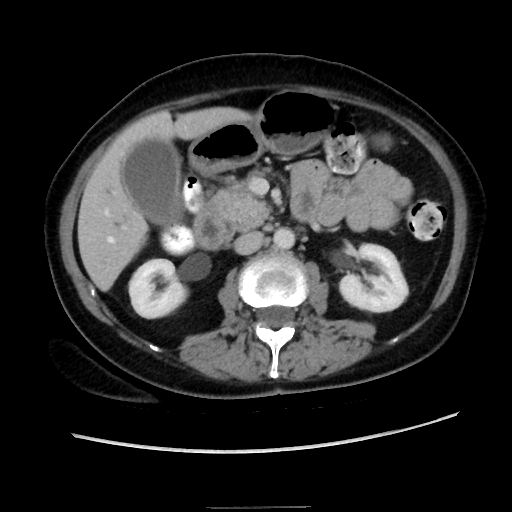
Picture 1: Contrast-enhanced CT (venous phase), axial slice, soft-tissue window.
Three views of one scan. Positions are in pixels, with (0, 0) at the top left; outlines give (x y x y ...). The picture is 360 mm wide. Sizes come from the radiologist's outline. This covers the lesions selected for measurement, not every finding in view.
Selected for measurement:
- Mass in the head of the pancreas: 43 mm in long axis; outline (236 183 244 183 260 202 270 206 270 211 260 227 237 228 224 214 210 206 211 197 217 191)
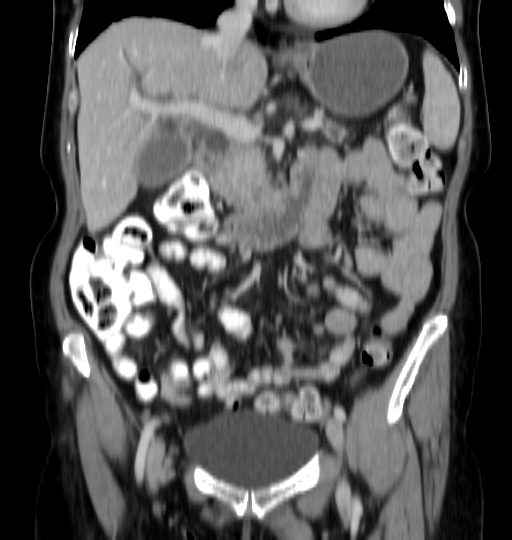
Picture 2: Coronal reformat of a venous-phase CT, soft-tissue window (W 360, L 60).
- Mass in the head of the pancreas: 48 × 30 mm; outline (228 149 259 149 265 154 269 172 266 176 273 186 215 187 211 183 210 172 219 169 222 164 211 157 222 156)
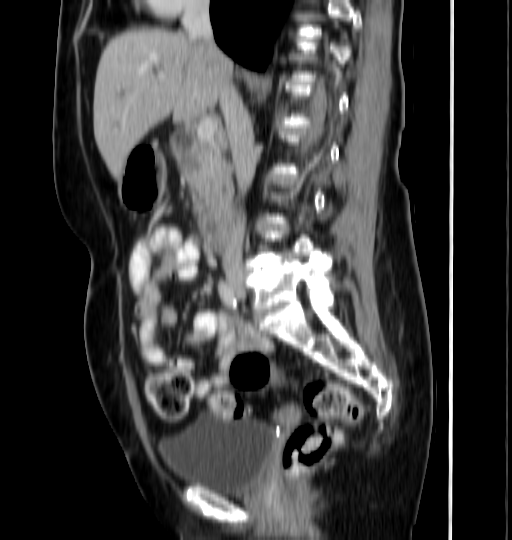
Picture 3: Contrast-enhanced CT (venous phase), sagittal reformat, soft-tissue window (W 360, L 60).
- Mass in the head of the pancreas: 37 × 28 mm; outline (211 149 220 153 228 164 222 168 230 175 226 179 226 187 192 187 179 168 185 165 182 160 191 155 189 150)
Over the whole scan the mass in the head of the pancreas measures 45 × 33 × 28 mm (long axis, short axis, height), about 21 mL.
The mass in the head of the pancreas proved to be pancreatic ductal adenocarcinoma.